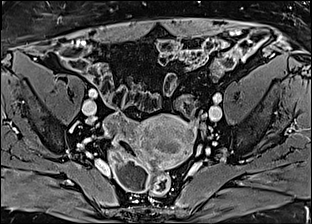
Post-contrast fat-suppressed T1-weighted MRI, axial slice.
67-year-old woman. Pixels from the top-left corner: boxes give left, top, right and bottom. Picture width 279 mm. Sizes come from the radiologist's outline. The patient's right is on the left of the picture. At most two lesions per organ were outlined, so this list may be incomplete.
- Uterus (wall and tumor together): 6.0 cm in long axis; <box>129 114 196 170</box>
The tumor in the uterus proved to be endometrioid adenocarcinoma of the endometrium.